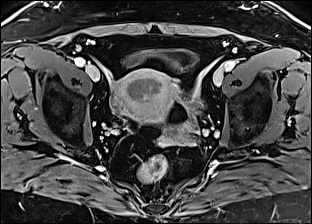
Picture 1: Fat-suppressed T1-weighted MRI, axial slice. 279 mm wide.
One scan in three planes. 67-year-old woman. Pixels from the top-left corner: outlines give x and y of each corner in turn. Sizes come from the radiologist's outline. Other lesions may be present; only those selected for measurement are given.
Tumor-bearing uterus: 5.5 cm in long axis; <outline>137 69 161 72 169 77 171 84 171 107 161 121 151 123 135 120 116 106 112 95 115 83</outline>.
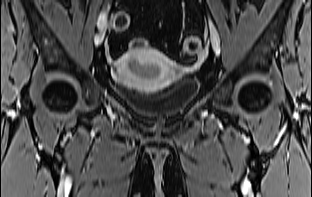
Picture 2: Fat-suppressed T1-weighted MRI, coronal reformat. 279 mm wide.
Tumor-bearing uterus: 5.8 × 4.2 cm; <outline>130 47 154 47 174 63 171 70 176 75 155 93 141 93 126 84 120 72 112 65</outline>.
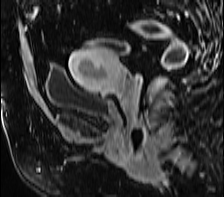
Picture 3: Fat-suppressed T1-weighted MRI, sagittal reformat. 200 mm wide.
The tumor-bearing uterus is seen (5.2 × 4.5 cm); <outline>100 45 112 49 124 68 119 72 122 80 105 91 88 93 70 73 69 58 74 49</outline>.
Over the whole scan the tumor-bearing uterus measures 5.5 × 4.8 × 4.4 cm (long axis, short axis, height), about 52 mL.
The tumor in the uterus proved to be endometrioid endometrial carcinoma.